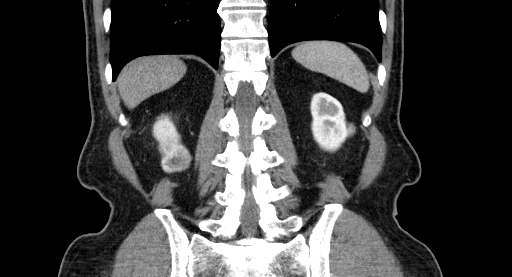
Contrast-enhanced CT, coronal reformat, soft-tissue window (W 350, L 50).
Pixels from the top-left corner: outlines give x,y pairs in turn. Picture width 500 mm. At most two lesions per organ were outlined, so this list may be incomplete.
A right renal mass is seen (55 mm in long axis, averaging 125 HU); outline (161,118,172,122,179,142,191,159,187,167,168,172,161,165,162,156,153,127).
Pathology of the right renal mass: renal cell carcinoma of the clear cell type.